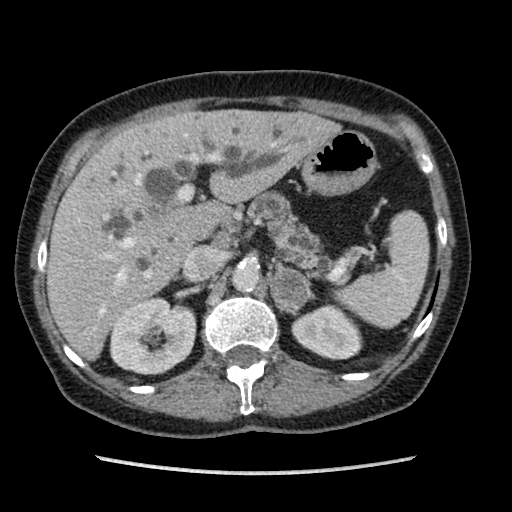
Picture 1: Axial slice of a CT, soft-tissue window (W 400, L 50).
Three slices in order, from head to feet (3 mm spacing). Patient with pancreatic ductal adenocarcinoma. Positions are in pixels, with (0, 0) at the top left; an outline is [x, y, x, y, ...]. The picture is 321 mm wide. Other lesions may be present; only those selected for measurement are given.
- Mass in the left adrenal gland: 27 mm in long axis, mean 55 HU; outline [283, 269, 289, 269, 299, 272, 303, 277, 309, 291, 306, 301, 300, 308, 295, 310, 286, 310, 279, 308, 272, 303, 271, 299, 271, 287, 273, 279, 279, 270]
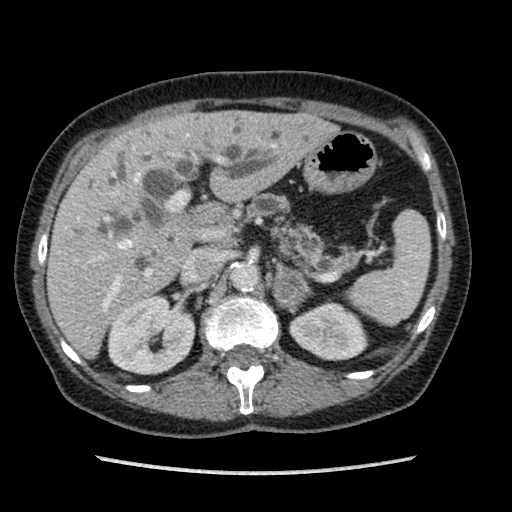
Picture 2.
- Mass in the left adrenal gland: 24 mm in long axis, averaging 65 HU; outline [284, 272, 295, 272, 301, 274, 308, 288, 308, 294, 296, 307, 281, 306, 276, 302, 274, 297, 276, 282, 279, 276]
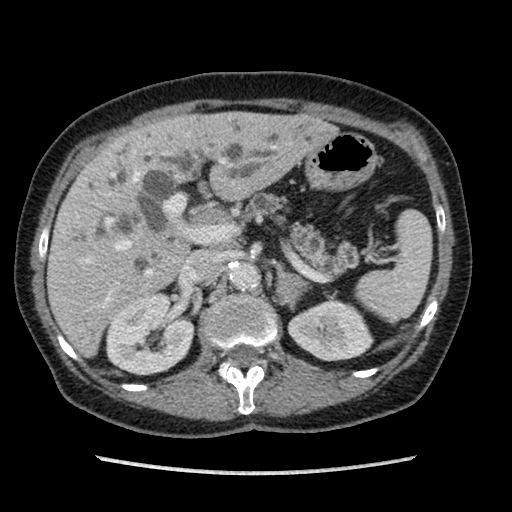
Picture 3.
- Mass in the left adrenal gland: 21 × 18 mm, mean 75 HU; outline [286, 273, 296, 273, 307, 282, 308, 290, 304, 296, 290, 303, 281, 302, 279, 299, 277, 289, 279, 279, 281, 275]